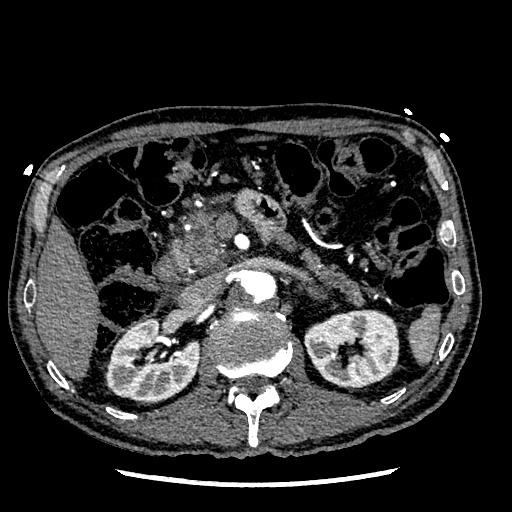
TECHNIQUE: Arterial-phase CT, axial slice, soft-tissue window.
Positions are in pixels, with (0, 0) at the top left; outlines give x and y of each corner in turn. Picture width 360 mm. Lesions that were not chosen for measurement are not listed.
FINDINGS: A mass in the head of the pancreas is seen (30 × 20 mm); <outline>200 220 203 220 204 221 207 240 213 246 216 252 214 257 203 261 197 261 193 260 189 254 188 241 194 225 196 221</outline>.
IMPRESSION: Pathology of the mass in the head of the pancreas: pancreatic ductal adenocarcinoma.